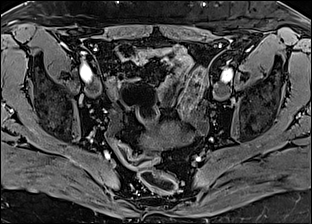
Picture 1: Axial slice of a post-contrast fat-suppressed T1-weighted MRI.
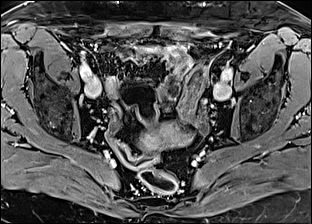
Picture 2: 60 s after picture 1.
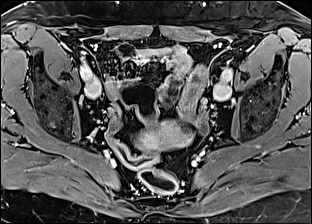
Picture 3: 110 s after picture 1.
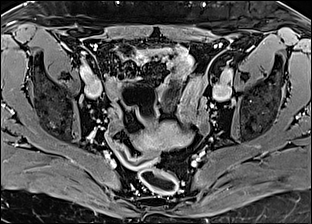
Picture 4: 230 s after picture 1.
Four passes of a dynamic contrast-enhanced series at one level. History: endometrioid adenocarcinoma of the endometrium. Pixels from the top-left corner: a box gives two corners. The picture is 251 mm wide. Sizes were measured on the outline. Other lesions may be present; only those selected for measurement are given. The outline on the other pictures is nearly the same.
The picture shows the uterus, 52 × 24 mm; box x1=129 y1=121 x2=193 y2=151.
Compared with picture 1, the uterus has a signal of 1.7× on picture 2, 1.8× on picture 3 and 1.8× on picture 4.